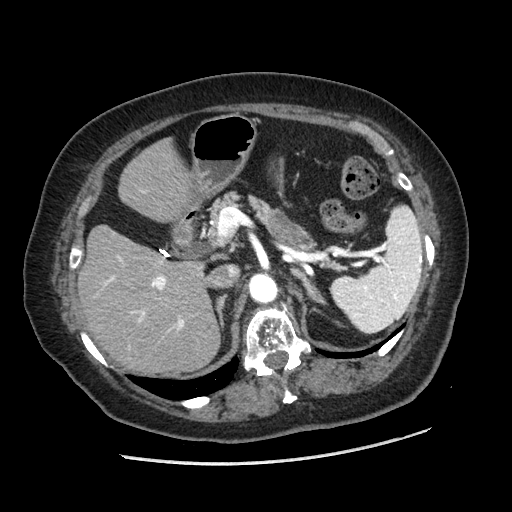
Picture 1: Axial slice of a contrast-enhanced CT, soft-tissue window (W 400, L 50).
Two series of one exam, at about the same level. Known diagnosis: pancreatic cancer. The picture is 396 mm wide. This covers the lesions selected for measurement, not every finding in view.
FINDINGS: A tumor in the pancreas is seen (37 mm in long axis, mean 65 HU).
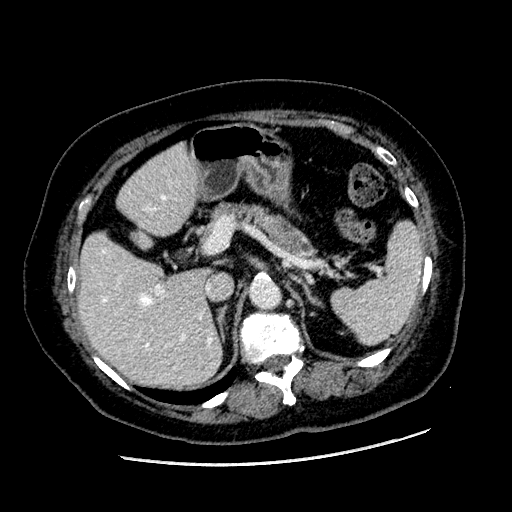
Picture 2: Venous-phase CT, axial slice, soft-tissue window (W 300, L 70).
FINDINGS: The picture shows a tumor in the pancreas, 48 mm in long axis, averaging 80 HU.
Mean attenuation of the tumor in the pancreas: 65 HU on picture 1 and 80 HU on picture 2 (venous phase).